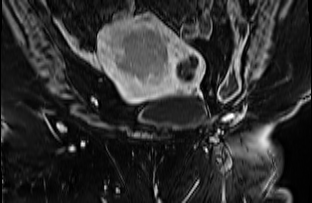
TECHNIQUE: Coronal reformat of a post-contrast fat-suppressed T1-weighted MRI.
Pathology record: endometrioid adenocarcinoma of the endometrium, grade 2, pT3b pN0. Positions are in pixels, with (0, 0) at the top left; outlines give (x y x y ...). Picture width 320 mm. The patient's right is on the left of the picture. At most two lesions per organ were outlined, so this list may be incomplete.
FINDINGS: The uterus with the tumor inside it is seen (12.4 × 8.9 cm); outline (148 10 153 12 181 40 195 49 204 58 204 70 198 87 202 92 168 99 144 100 135 104 126 102 115 84 98 63 96 55 97 33 102 25 113 21 129 20).